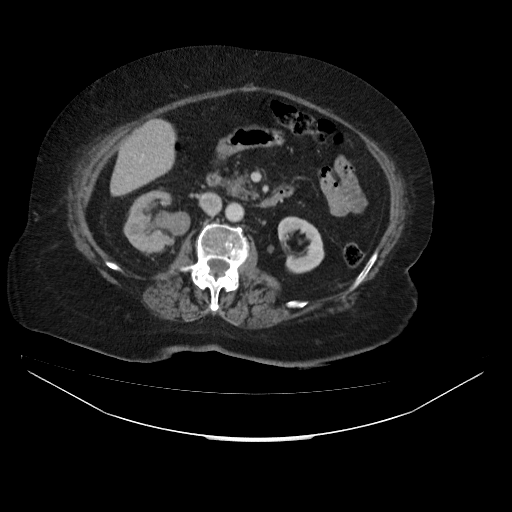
Picture 1: Venous-phase CT, axial slice, soft-tissue window (W 400, L 40).
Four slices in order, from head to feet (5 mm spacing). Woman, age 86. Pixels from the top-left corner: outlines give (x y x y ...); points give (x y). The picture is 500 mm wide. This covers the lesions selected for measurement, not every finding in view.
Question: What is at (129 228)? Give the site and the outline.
Answer: Edge of the outlined region in the right kidney, 44 × 23 mm; outline (131 221 141 222 143 225 144 233 159 237 163 242 164 247 159 251 153 252 140 250 129 242 125 235 124 228 125 225).
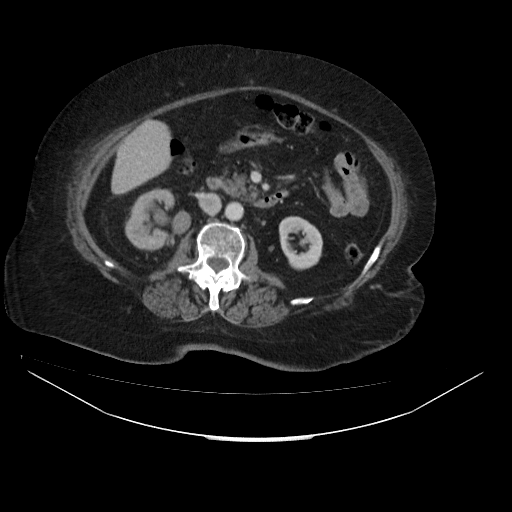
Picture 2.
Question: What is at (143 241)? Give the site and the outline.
Answer: Edge of the outlined region in the right kidney, 40 × 20 mm; outline (131 223 137 223 142 225 148 234 159 236 162 240 162 245 156 248 137 247 126 236 125 228 126 225).
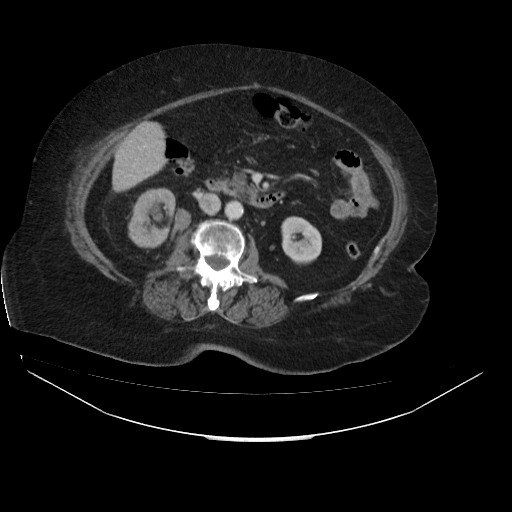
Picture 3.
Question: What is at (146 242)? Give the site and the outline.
Answer: Outer part of the outlined region in the right kidney, 34 × 17 mm; outline (132 224 138 224 149 232 157 235 159 240 159 244 154 246 144 246 136 243 129 235 129 226).
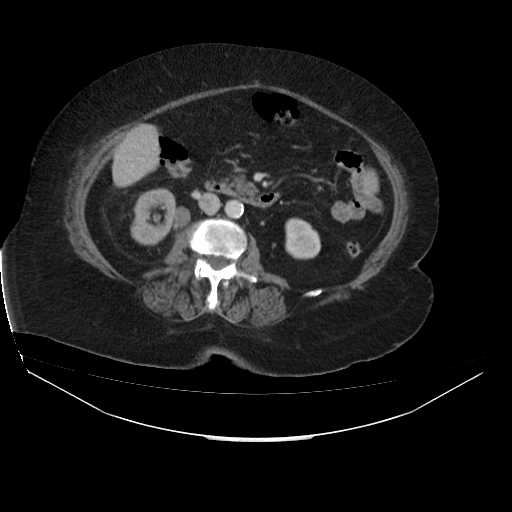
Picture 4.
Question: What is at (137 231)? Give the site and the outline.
Answer: Edge of the outlined region in the right kidney, 29 × 16 mm; outline (139 226 151 229 155 234 156 242 153 244 146 244 135 240 131 234 131 227).